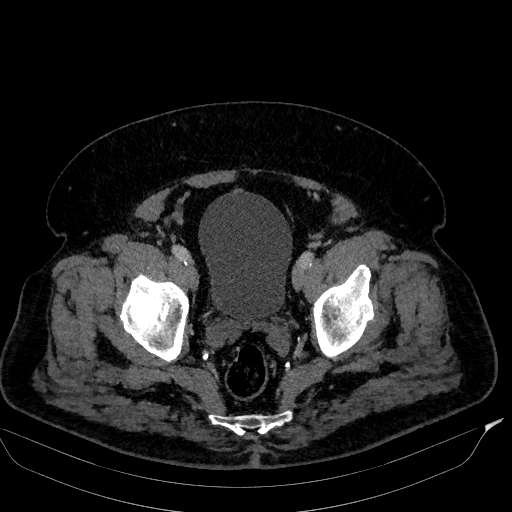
Picture 1: Venous-phase CT, axial slice, soft-tissue window (W 400, L 90).
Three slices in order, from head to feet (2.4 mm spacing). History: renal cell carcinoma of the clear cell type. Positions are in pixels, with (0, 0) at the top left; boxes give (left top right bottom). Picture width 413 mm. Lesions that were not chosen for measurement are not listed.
[{"finding": "outer part of the bladder lesion", "details": "0.8 × 0.6 cm", "box": "(215 297 222 306)"}]
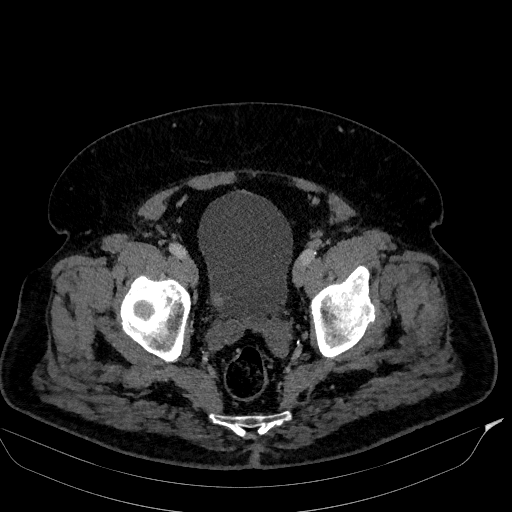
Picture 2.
[{"finding": "outer part of the bladder lesion", "details": "1.2 × 0.9 cm", "box": "(212 293 223 307)"}]
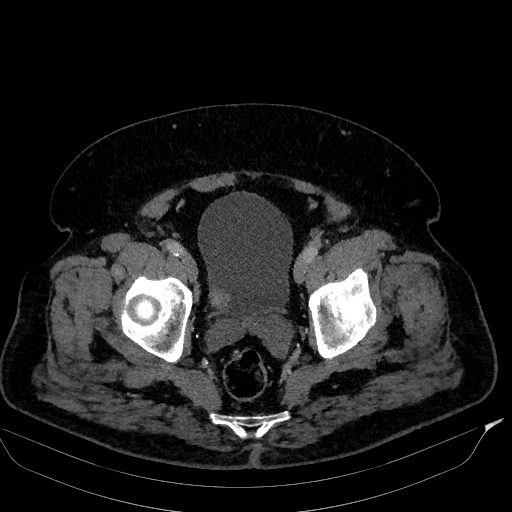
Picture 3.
[{"finding": "bladder lesion", "details": "1.8 × 1.5 cm, mean 50 HU", "box": "(209 289 230 308)"}]